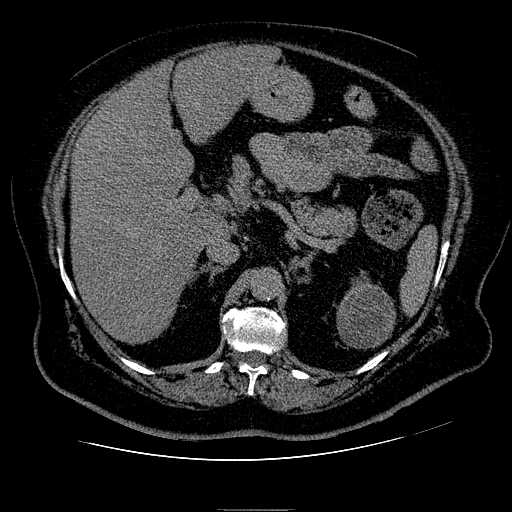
Picture 1: Delayed-phase CT, axial slice, soft-tissue window (W 300, L 70).
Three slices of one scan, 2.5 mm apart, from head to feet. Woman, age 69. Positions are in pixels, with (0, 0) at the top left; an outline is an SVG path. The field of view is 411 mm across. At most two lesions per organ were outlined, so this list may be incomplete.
- Left adrenal mass: 2.5 × 2.0 cm, averaging 0 HU; outline M294 257H306L310 258L312 271V280L305 283H301L295 280L290 273L287 264L289 259Z
- Mass in the left kidney: 5.4 × 4.7 cm, about 30 HU; outline M364 283L374 284L389 296L394 308V325L384 342L372 347L354 348L345 344L337 324L338 309L353 287Z
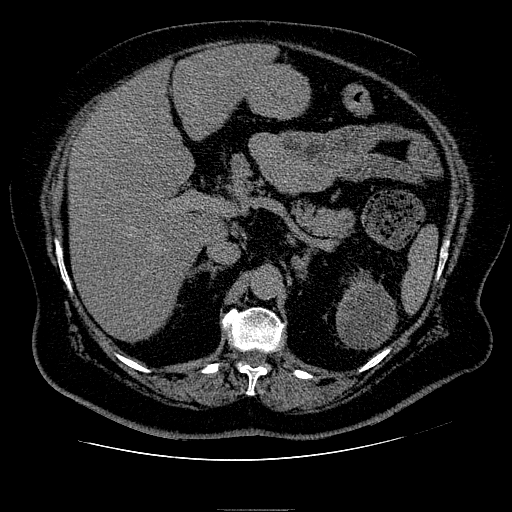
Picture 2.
- Outer part of the left adrenal mass: 2.2 × 1.1 cm; outline M293 254L300 255L306 267L307 275L305 278H300L295 273L291 262V256Z
- Mass in the left kidney: 5.6 × 4.8 cm, averaging 25 HU; outline M367 282L377 284L392 299L396 322L388 338L376 346L354 349L345 345L339 335L336 320L338 308L353 286Z
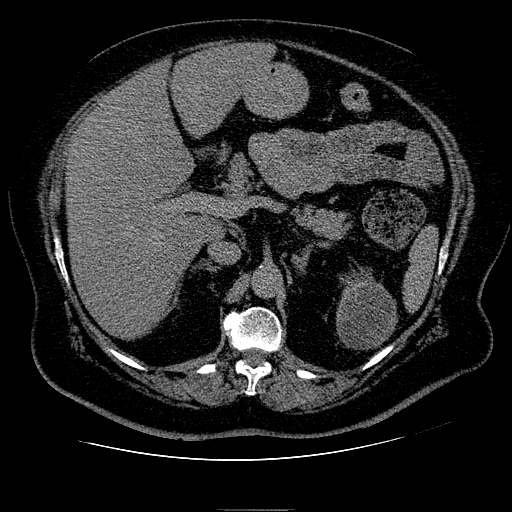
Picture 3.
- Mass in the left kidney: 5.7 × 4.9 cm, averaging 25 HU; outline M368 281L378 284L392 296L396 318L393 330L386 340L373 348L357 349L345 346L340 339L336 322L337 311L344 293L350 286Z